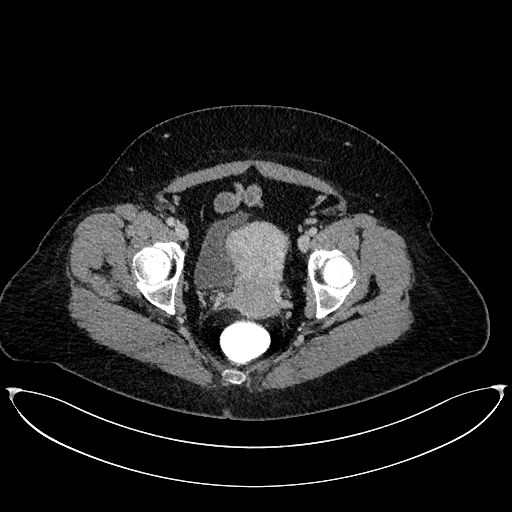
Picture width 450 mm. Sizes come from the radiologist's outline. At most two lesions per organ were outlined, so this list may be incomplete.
- Tumor-bearing uterus: 86 mm in long axis
The tumor in the uterus proved to be endometrial carcinoma, endometrioid type.
Venous-phase CT, axial slice, soft-tissue window.